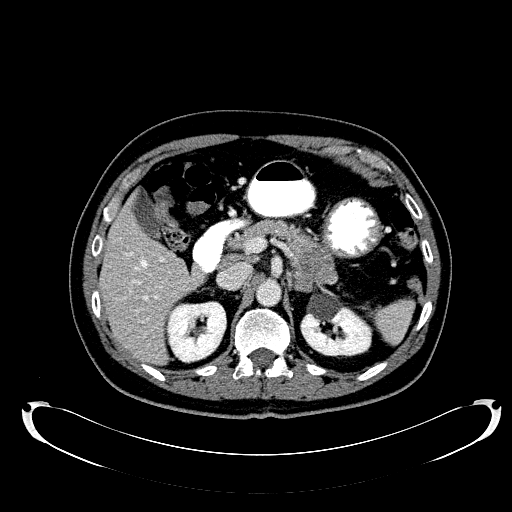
Picture 1: CT, axial slice, soft-tissue window.
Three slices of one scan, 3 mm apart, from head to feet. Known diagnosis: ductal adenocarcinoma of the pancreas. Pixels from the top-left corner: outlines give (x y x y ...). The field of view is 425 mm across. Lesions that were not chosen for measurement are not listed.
Selected for measurement: The picture shows a tumor in the pancreas, 4.8 × 3.2 cm; outline (298 236 308 236 327 248 335 270 336 278 334 281 327 283 307 280 298 275 297 260 292 247 294 238).
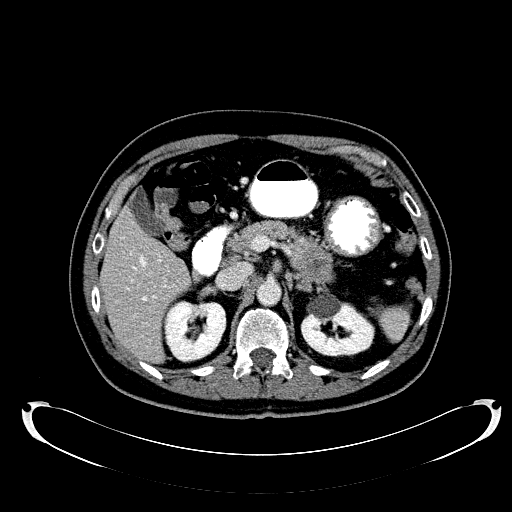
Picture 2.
Tumor in the pancreas: 4.3 × 2.7 cm; outline (300 239 313 242 329 254 332 262 333 277 331 280 317 283 293 265 292 258 294 248).
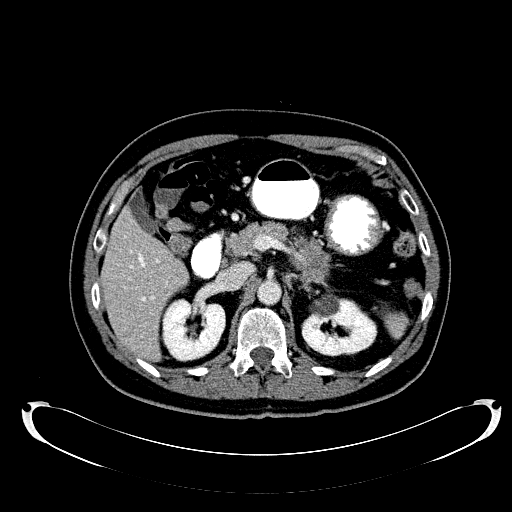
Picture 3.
The picture shows a tumor in the pancreas, 3.5 × 2.3 cm; outline (308 241 313 241 318 244 331 258 329 274 321 281 308 279 304 275 306 266 300 254 300 250 304 243).